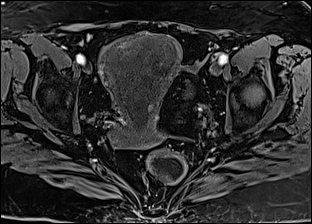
Picture 1: Axial slice of a post-contrast fat-suppressed T1-weighted MRI. 279 mm wide.
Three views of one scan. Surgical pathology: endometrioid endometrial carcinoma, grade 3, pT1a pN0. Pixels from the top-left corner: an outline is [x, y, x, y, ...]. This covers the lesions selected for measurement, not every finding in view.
The uterus with the tumor inside it is seen (100 mm in long axis); outline [142, 31, 167, 34, 179, 42, 183, 49, 183, 57, 163, 96, 151, 136, 145, 140, 134, 140, 127, 134, 125, 122, 102, 80, 98, 67, 100, 51, 103, 45, 122, 36].
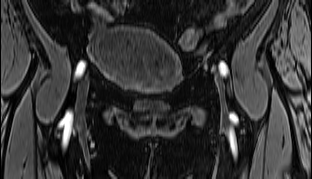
Picture 2: Coronal reformat of a post-contrast fat-suppressed T1-weighted MRI. 279 mm wide.
Uterus with the tumor inside it: 89 × 59 mm; outline [106, 27, 148, 27, 174, 50, 180, 60, 182, 75, 170, 91, 131, 91, 107, 79, 95, 64, 87, 47].
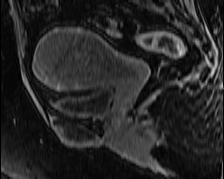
Picture 3: Sagittal reformat of a post-contrast fat-suppressed T1-weighted MRI. 200 mm wide.
The picture shows the uterus with the tumor inside it, 98 mm in long axis; outline [76, 25, 93, 31, 120, 55, 138, 65, 141, 71, 139, 77, 132, 80, 116, 80, 113, 86, 61, 93, 42, 84, 34, 75, 34, 49, 40, 38, 54, 27].
In three dimensions the uterus with the tumor inside it is 100 × 72 × 62 mm (long axis, short axis, height), with a volume near 200 mL.